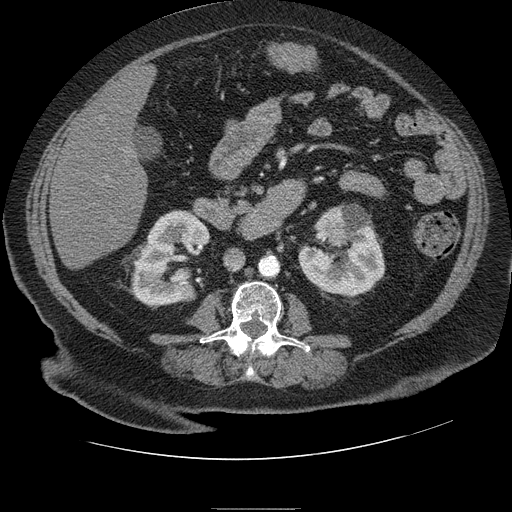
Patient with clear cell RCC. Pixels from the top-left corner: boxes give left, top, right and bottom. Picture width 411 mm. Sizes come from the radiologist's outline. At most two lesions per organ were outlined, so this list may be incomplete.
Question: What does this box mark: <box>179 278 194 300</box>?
Answer: Outer part of the right renal mass, 21 × 10 mm.
Axial slice of a contrast-enhanced CT, soft-tissue window (W 400, L 40).